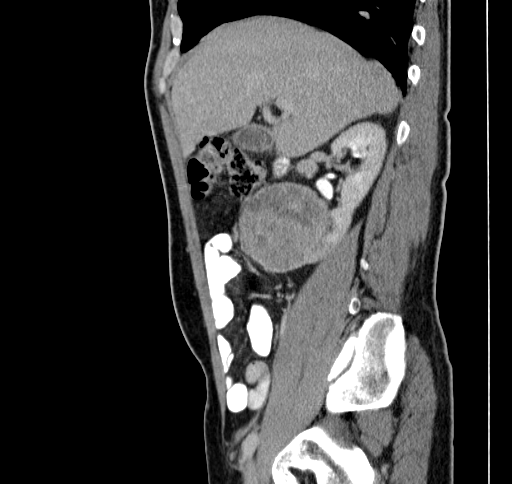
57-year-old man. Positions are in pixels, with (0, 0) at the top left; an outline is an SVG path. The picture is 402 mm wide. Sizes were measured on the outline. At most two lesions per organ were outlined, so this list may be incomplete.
The picture shows a right renal mass, 7.5 cm in long axis; outline M273 183H298L314 192L327 205L329 226L314 246L316 255L295 268L282 272H269L243 249L239 218L250 196L257 191Z.
Tissue diagnosis of the right renal mass: renal cell carcinoma of the clear cell type.
Contrast-enhanced CT (delayed phase), sagittal reformat, soft-tissue window (W 350, L 50).